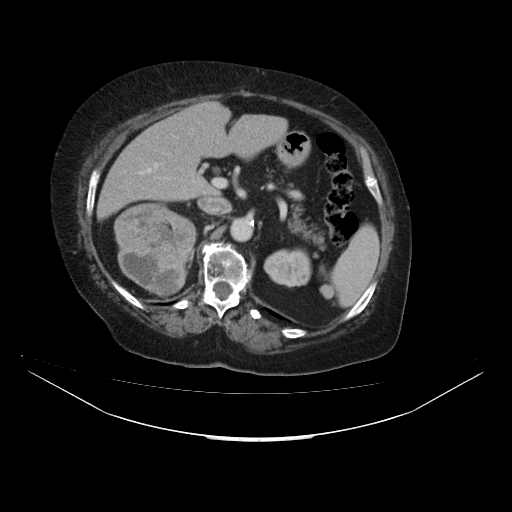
Picture 1: Axial slice of a contrast-enhanced CT (venous phase), soft-tissue window (W 400, L 40).
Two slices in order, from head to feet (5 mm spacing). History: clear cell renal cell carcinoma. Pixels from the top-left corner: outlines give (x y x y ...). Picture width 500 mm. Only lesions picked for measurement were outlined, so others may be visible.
Region outlined for the tumor in the right kidney: 9.4 × 8.3 cm, about 55 HU; outline (146 203 162 205 189 220 195 229 196 237 185 262 184 281 172 294 153 293 124 275 119 266 119 245 113 226 116 217 131 207). The edge of the venous tumor thrombus is seen (2.6 × 1.4 cm); outline (209 197 222 203 221 211 210 213 199 207 198 199).
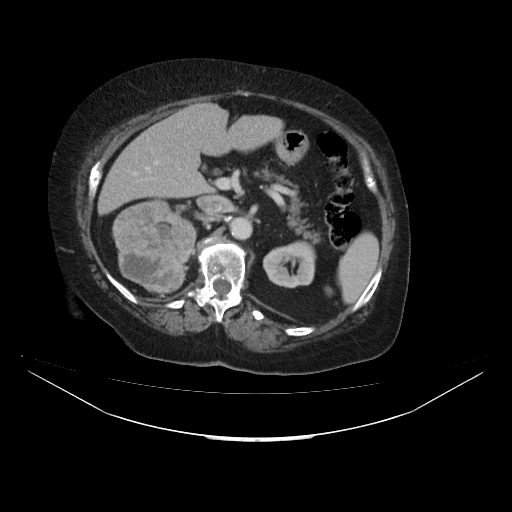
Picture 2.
The picture shows the region outlined for the tumor in the right kidney, 9.3 × 8.4 cm, mean 60 HU; outline (151 200 164 201 175 214 190 221 195 230 194 246 183 265 183 280 177 288 165 292 151 292 142 284 124 277 119 266 113 235 113 223 120 212). Outer part of the venous tumor thrombus: 2.6 × 1.5 cm; outline (209 196 220 202 220 210 213 212 205 211 197 204 198 197).